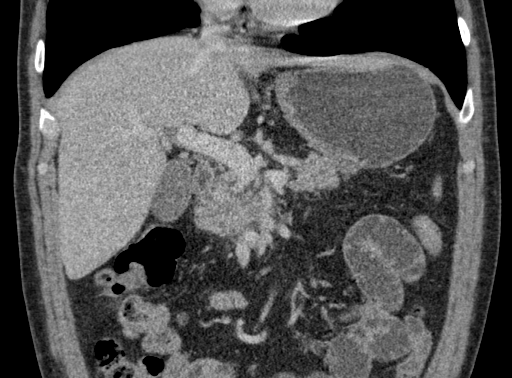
TECHNIQUE: Venous-phase CT, coronal reformat, soft-tissue window (W 400, L 40).
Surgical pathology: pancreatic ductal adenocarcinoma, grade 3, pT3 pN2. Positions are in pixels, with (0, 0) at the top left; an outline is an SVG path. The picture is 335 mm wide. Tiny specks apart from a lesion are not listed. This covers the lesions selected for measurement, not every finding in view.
FINDINGS: A mass in the head of the pancreas is seen (48 × 42 mm, mean 60 HU); outline M230 171L247 173L248 178L238 187L244 192L252 193L259 197L256 200L260 207L264 208L258 213L262 217L243 222L242 224L245 225L247 230L239 231L249 233L241 238L214 236L216 235L209 232L210 231L197 227L198 223L194 219L193 207L203 204L201 202L206 201L216 186L212 181L216 174Z.